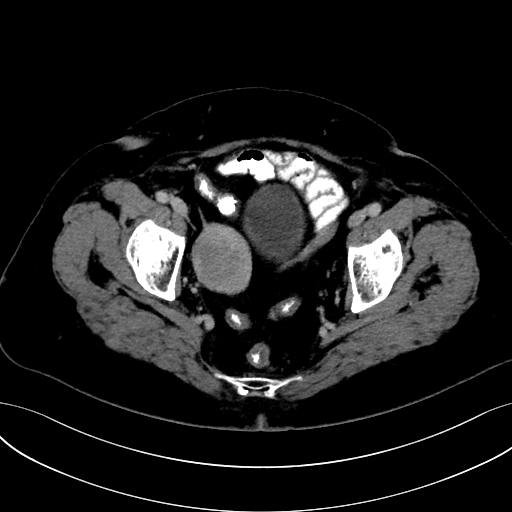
Picture 1: Contrast-enhanced CT (venous phase), axial slice, soft-tissue window (W 300, L 70), mean of 3 thin slices.
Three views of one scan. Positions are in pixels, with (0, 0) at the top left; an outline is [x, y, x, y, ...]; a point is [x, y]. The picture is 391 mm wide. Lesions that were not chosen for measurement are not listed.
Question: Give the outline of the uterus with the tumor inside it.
Answer: Outline [204, 225, 226, 225, 237, 231, 245, 240, 251, 253, 251, 267, 247, 285, 244, 290, 234, 294, 218, 293, 207, 289, 198, 280, 193, 265, 192, 249], 58 × 46 mm, averaging 70 HU.
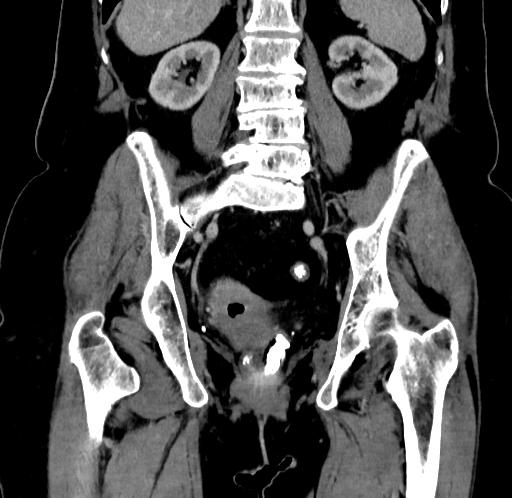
Picture 2: Coronal reformat of a venous-phase CT, soft-tissue window (W 300, L 70).
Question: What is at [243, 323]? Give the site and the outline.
Answer: Uterus with the tumor inside it, 67 mm in long axis, mean 10 HU; outline [228, 277, 268, 300, 274, 307, 266, 313, 269, 319, 266, 321, 270, 325, 268, 328, 284, 332, 270, 337, 265, 345, 234, 348, 228, 338, 218, 332, 210, 308, 207, 307, 205, 296, 209, 293, 211, 283, 218, 278].
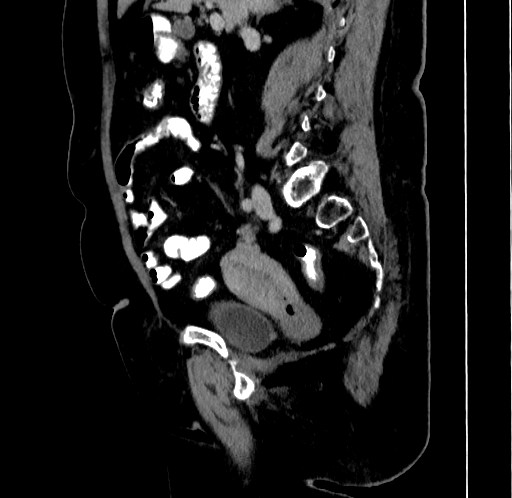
Picture 3: Contrast-enhanced CT (venous phase), sagittal reformat, soft-tissue window (W 300, L 70).
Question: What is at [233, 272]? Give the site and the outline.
Answer: Uterus with the tumor inside it, 96 mm in long axis, mean 55 HU; outline [243, 239, 255, 239, 259, 249, 279, 262, 289, 275, 304, 302, 320, 321, 321, 332, 307, 340, 294, 342, 284, 334, 279, 320, 239, 298, 229, 290, 219, 265, 224, 254].
Over the whole scan the uterus with the tumor inside it measures 64 × 46 mm across and 85 mm from top to bottom, about 100 mL.
Pathology of the tumor in the uterus: endometrial carcinoma, endometrioid type.